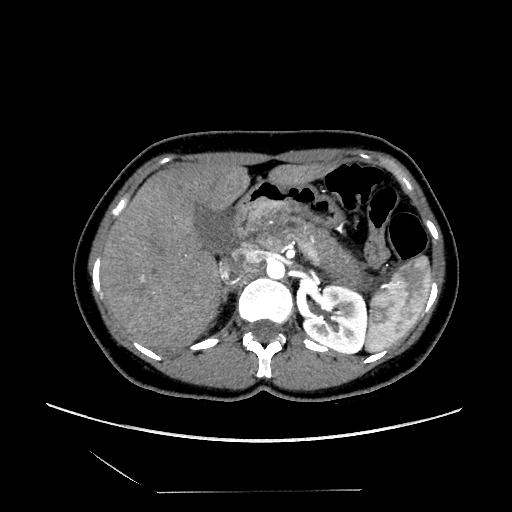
Picture 1: Arterial-phase CT, axial slice, soft-tissue window.
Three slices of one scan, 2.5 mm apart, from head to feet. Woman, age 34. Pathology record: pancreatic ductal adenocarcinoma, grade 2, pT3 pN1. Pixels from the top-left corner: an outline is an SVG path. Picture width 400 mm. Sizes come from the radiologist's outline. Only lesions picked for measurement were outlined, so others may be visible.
FINDINGS: Tumor in the head of the pancreas: 26 mm in long axis; outline M268 208L283 209L286 217V223L283 231L270 235L261 234L256 230L255 225L257 212Z.
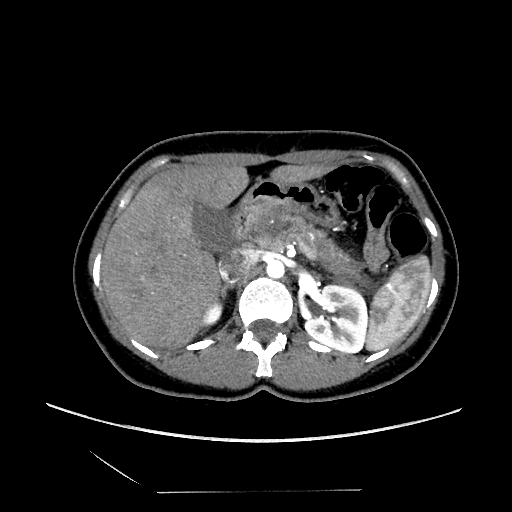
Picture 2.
FINDINGS: The picture shows a tumor in the head of the pancreas, 30 × 26 mm; outline M273 205H278L287 209L288 219L282 235L277 238H264L257 232L255 227V219L260 210Z.
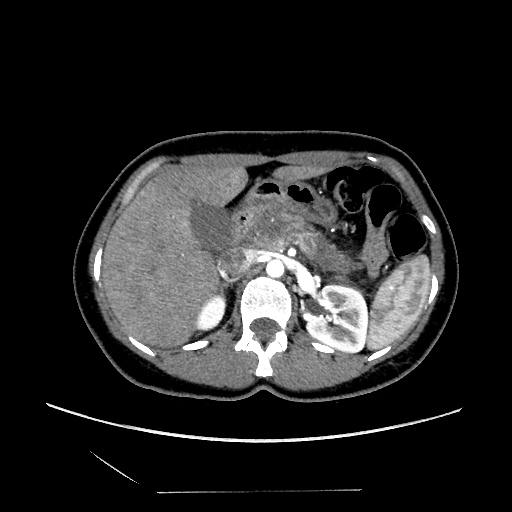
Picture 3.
FINDINGS: The picture shows a tumor in the head of the pancreas, 29 × 26 mm; outline M269 207L281 210L288 221L287 232L285 236L273 241L264 239L258 235L254 228V219L260 208Z.